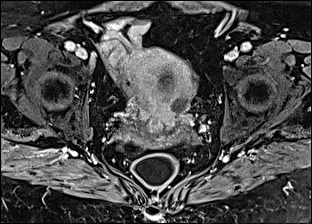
Picture 1: Axial slice of a post-contrast fat-suppressed T1-weighted MRI.
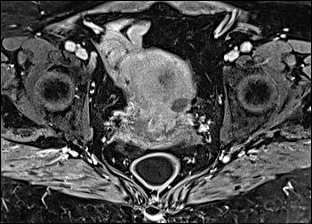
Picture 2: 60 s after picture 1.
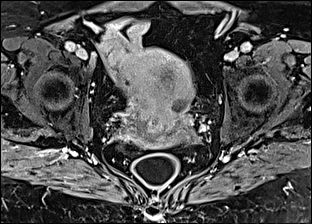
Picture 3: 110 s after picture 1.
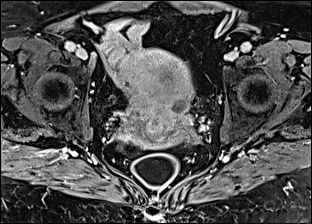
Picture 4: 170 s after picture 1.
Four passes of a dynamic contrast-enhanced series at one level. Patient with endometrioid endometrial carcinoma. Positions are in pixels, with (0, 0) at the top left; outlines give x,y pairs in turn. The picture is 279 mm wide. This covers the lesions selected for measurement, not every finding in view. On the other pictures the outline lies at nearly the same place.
- Tumor-bearing uterus: 7.7 × 6.0 cm; outline (158,48,179,57,186,63,194,92,178,123,157,127,137,114,121,85,118,72,120,60,130,52)